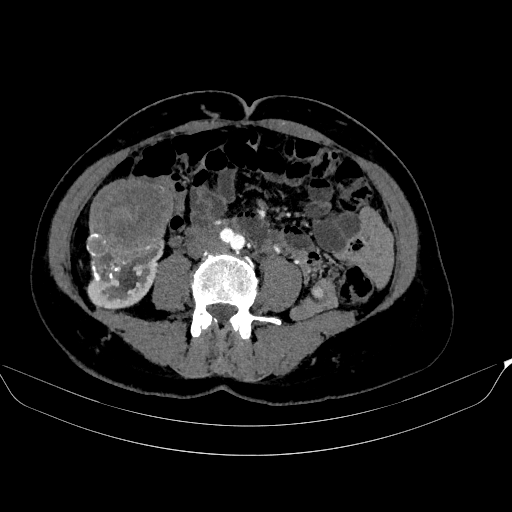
Contrast-enhanced CT (arterial phase), axial slice, soft-tissue window.
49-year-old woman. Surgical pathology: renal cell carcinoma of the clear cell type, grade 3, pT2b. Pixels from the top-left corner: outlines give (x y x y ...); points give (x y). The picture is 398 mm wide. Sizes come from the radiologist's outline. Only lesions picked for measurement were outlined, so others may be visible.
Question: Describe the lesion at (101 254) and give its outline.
Answer: Lesion in the right kidney, 41 × 25 mm; outline (93 233 100 235 122 261 122 275 108 283 94 279 92 275 91 255 86 248 86 242).
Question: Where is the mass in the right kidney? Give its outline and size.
Answer: Outline (120 179 136 179 163 187 172 200 170 216 158 242 150 252 133 259 117 255 100 234 89 228 89 212 95 196 106 185), 69 × 63 mm.